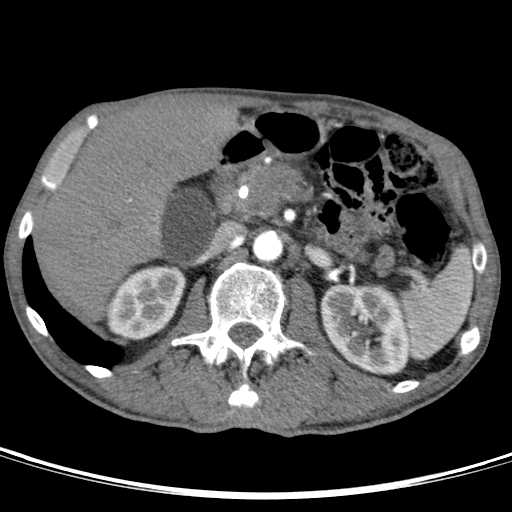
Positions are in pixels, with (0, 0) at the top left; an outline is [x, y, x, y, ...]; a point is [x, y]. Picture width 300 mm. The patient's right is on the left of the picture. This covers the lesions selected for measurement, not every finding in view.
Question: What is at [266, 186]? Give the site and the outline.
Answer: Tumor in the pancreas, 2.3 × 1.8 cm; outline [261, 172, 274, 176, 278, 179, 276, 191, 279, 200, 276, 206, 270, 210, 256, 210, 250, 207, 249, 203, 250, 184].
The tumor in the pancreas proved to be pancreatic ductal adenocarcinoma.
Axial slice of an arterial-phase CT, soft-tissue window (W 350, L 50), mean of 3 thin slices.